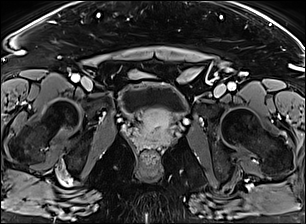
Post-contrast fat-suppressed T1-weighted MRI, axial slice.
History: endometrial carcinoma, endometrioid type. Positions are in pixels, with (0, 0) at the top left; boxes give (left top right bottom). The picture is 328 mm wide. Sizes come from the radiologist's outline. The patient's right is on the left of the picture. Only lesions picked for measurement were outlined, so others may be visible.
- Outer part of the tumor in the uterus: 2.1 cm in long axis; box (148 118 164 136)